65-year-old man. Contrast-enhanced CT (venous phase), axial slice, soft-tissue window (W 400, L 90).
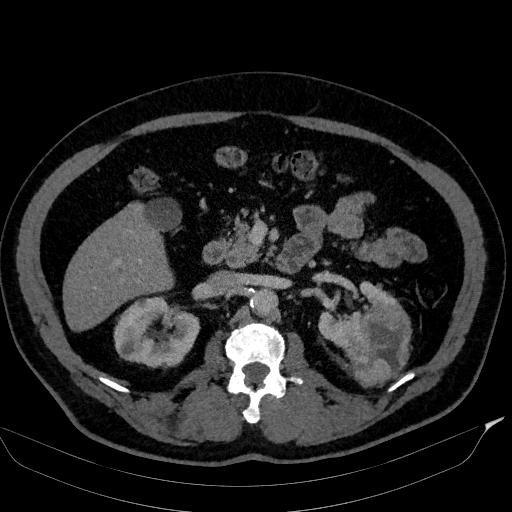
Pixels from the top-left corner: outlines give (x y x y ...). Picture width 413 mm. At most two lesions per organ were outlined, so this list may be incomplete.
Mass in the left kidney: 7.5 × 5.6 cm, mean 55 HU; outline (383 295 394 298 409 320 407 356 403 367 394 378 380 385 364 385 358 380 348 358 342 330 350 314 357 311 364 313 374 298).
Tissue diagnosis of the mass in the left kidney: clear cell RCC.